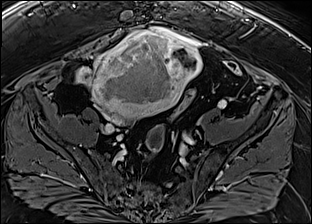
Post-contrast fat-suppressed T1-weighted MRI, axial slice.
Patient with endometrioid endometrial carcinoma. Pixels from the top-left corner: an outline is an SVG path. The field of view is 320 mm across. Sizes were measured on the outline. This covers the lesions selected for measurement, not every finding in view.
The picture shows the uterus with the tumor inside it, 121 × 86 mm; outline M139 30L164 33L195 47L201 59V68L187 82L176 103L167 109L120 125L104 118L94 107L91 93L100 63L109 50Z.